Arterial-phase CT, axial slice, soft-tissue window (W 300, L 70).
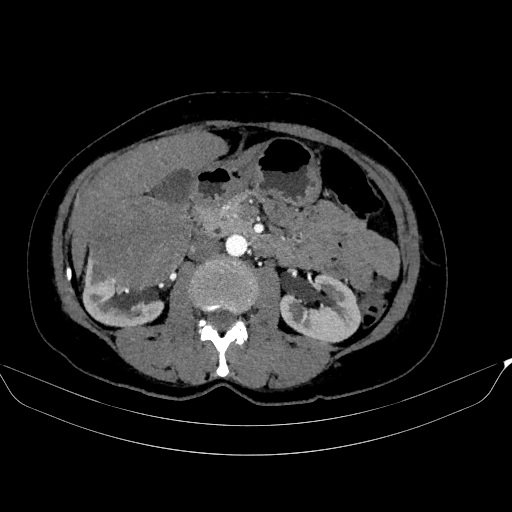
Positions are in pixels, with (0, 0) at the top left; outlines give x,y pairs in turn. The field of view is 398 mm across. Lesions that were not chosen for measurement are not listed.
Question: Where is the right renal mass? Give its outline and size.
Answer: Outline (131,196,151,197,179,208,187,216,190,230,189,243,180,264,162,281,144,288,125,286,108,278,94,262,89,245,91,230,98,216,115,202), 81 mm in long axis, about 50 HU.
Pathology of the right renal mass: renal cell carcinoma of the clear cell type.